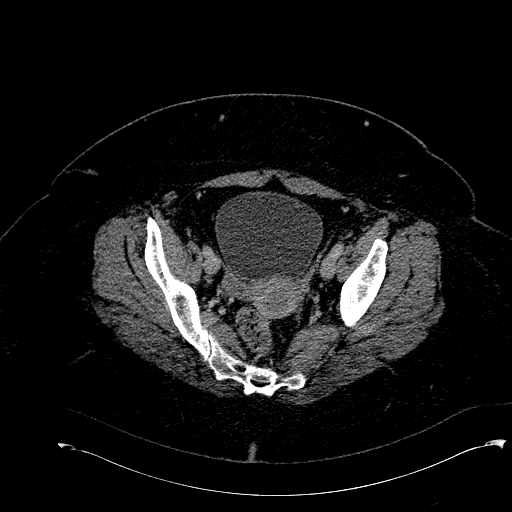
Picture 1: CT, axial slice, soft-tissue window (W 300, L 70).
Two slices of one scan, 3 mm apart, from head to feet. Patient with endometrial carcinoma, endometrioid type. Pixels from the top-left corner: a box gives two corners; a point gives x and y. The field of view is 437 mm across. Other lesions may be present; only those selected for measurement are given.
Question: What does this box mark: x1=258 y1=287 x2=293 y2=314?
Answer: Outlined region in the uterus, 31 × 24 mm, mean 50 HU.
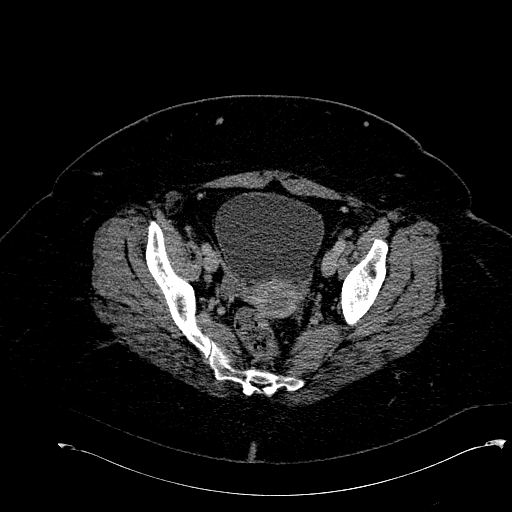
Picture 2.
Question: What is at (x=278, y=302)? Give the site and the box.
Answer: Outlined region in the uterus, 29 mm in long axis, mean 50 HU; box x1=260 y1=288 x2=293 y2=314.